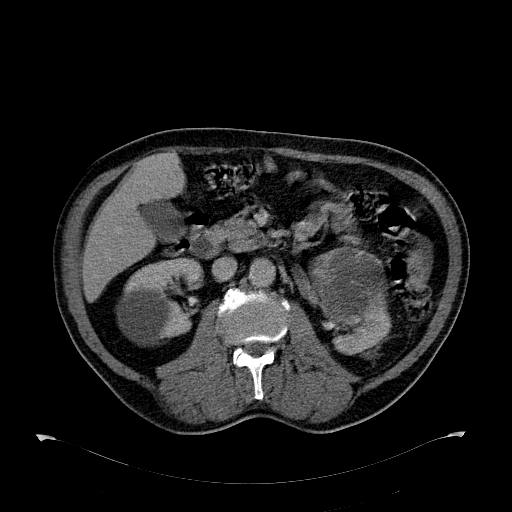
Picture 1: Axial slice of a contrast-enhanced CT (venous phase), soft-tissue window (W 400, L 90), mean of 3 thin slices.
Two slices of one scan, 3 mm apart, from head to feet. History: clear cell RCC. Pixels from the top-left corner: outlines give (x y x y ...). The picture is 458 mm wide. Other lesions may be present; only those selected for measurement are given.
- Left renal mass: 76 mm in long axis, about 30 HU; outline (336 248 364 251 378 259 383 270 382 304 373 320 361 328 351 328 342 324 320 299 312 283 311 272 314 262)
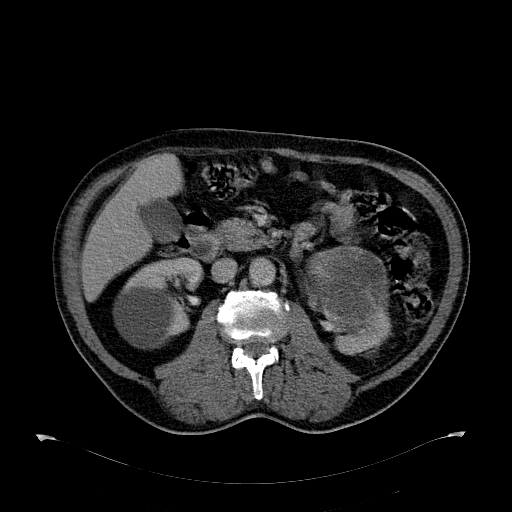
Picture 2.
- Left renal mass: 85 × 68 mm, about 30 HU; outline (328 249 362 249 375 255 385 269 385 310 377 326 364 336 351 336 341 331 309 285 310 264)